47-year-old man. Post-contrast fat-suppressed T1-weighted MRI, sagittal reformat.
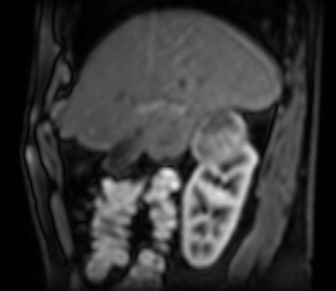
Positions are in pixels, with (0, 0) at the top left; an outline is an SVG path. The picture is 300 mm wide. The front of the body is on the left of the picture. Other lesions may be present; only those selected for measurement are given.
FINDINGS: The picture shows a tumor in the right kidney, 58 mm in long axis; outline M220 109H231L236 112L248 124L245 133L248 144L214 164H199L192 155L190 133L200 115Z.
IMPRESSION: The tumor in the right kidney proved to be renal cell carcinoma of the clear cell type.